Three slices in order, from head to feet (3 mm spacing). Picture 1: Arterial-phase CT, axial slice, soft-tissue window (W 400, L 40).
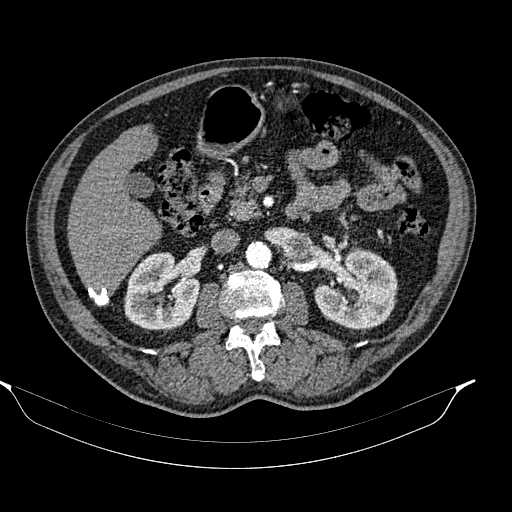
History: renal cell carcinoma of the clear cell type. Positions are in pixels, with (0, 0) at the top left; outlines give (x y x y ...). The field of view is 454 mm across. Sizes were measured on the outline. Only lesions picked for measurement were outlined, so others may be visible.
- Retroperitoneal lymph node: 27 × 25 mm, mean 65 HU; outline (293 233 303 233 310 240 311 251 309 256 303 259 290 258 283 252 283 242)
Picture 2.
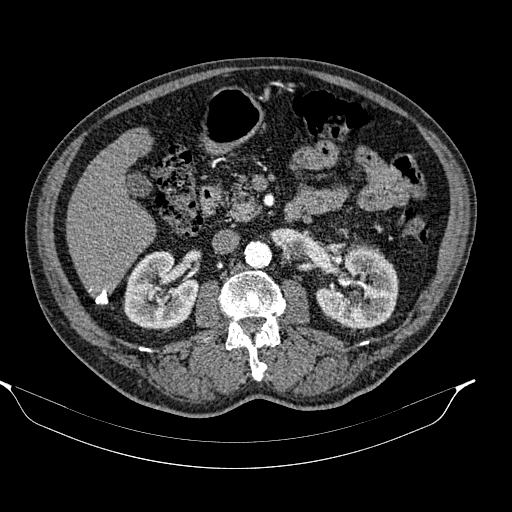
- Retroperitoneal lymph node: 20 × 18 mm, mean 50 HU; outline (293 237 304 238 307 242 308 247 306 254 301 256 290 255 286 248 287 241)
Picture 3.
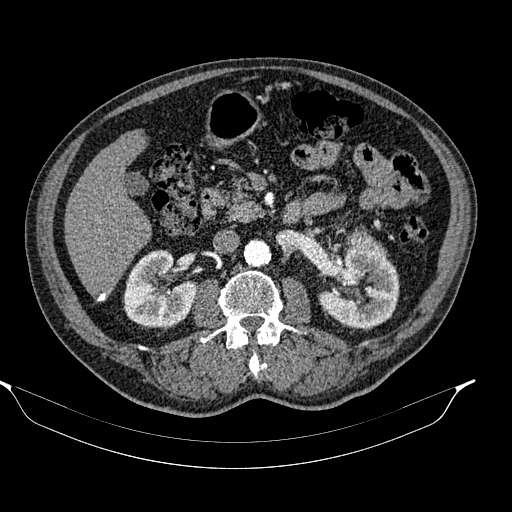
- Edge of the tumor in the left kidney: 39 × 29 mm; outline (359 224 364 225 371 236 381 243 383 248 383 254 378 261 373 263 362 263 355 261 347 254 345 249 345 238 348 230 353 226)